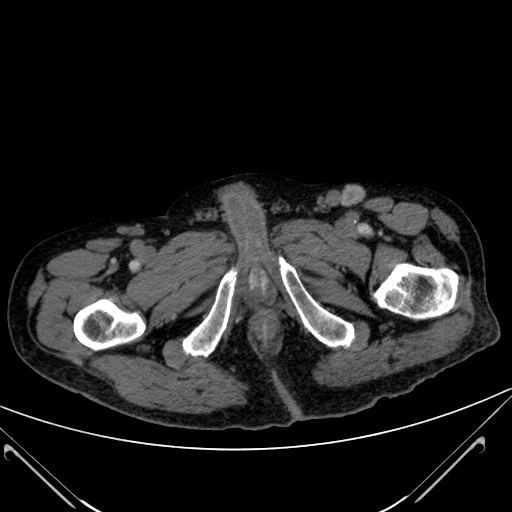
Picture 1: Contrast-enhanced CT, axial slice, soft-tissue window (W 400, L 90).
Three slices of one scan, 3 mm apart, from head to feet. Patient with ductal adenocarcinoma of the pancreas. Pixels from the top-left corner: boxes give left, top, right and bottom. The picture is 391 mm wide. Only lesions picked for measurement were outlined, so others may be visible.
Selected for measurement: Inguinal lymph node: 21 × 16 mm, mean 90 HU; <box>341 184 364 205</box>.
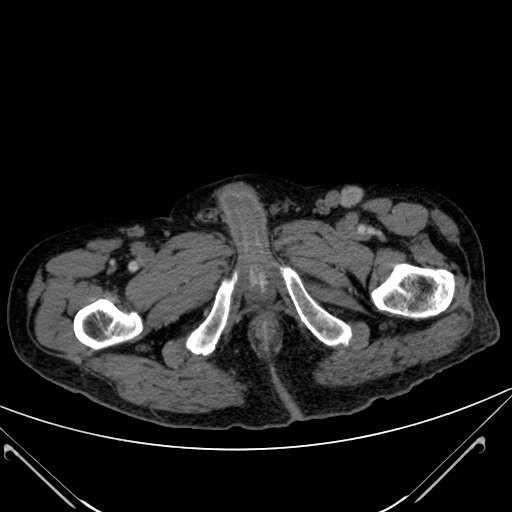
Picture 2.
Inguinal lymph node: 16 mm in short axis, averaging 90 HU; <box>341 185 363 206</box>.
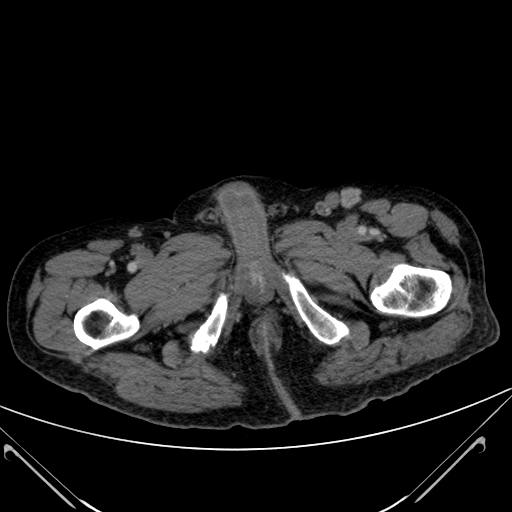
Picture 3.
The picture shows an inguinal lymph node, 15 mm in short axis, averaging 85 HU; <box>340 187 360 207</box>.